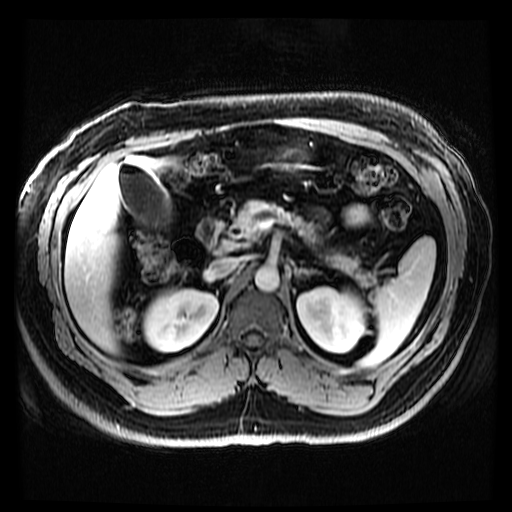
Post-contrast fat-suppressed T1-weighted MRI, axial slice.
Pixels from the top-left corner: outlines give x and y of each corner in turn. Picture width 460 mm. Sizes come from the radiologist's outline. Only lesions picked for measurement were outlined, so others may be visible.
- Retroperitoneal lymph node: 3.0 × 0.9 cm; <outline>221 239 249 242 252 244 249 247 230 249 221 245 220 241</outline>